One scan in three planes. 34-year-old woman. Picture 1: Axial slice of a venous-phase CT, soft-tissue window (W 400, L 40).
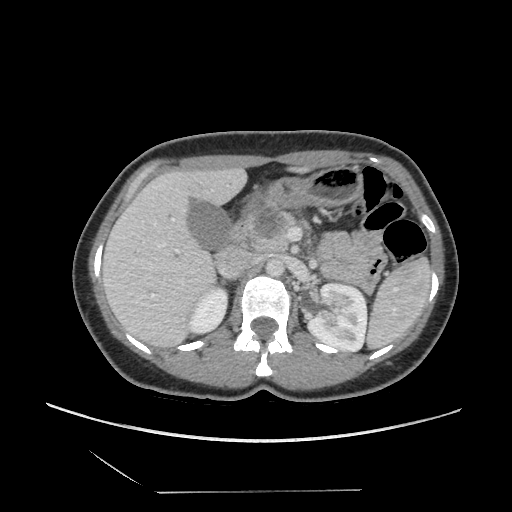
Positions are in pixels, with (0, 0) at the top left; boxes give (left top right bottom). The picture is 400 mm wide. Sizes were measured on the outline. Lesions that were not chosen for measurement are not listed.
Measured lesion:
- Mass in the head of the pancreas: 29 mm in long axis, mean 45 HU; box (251 205 286 239)
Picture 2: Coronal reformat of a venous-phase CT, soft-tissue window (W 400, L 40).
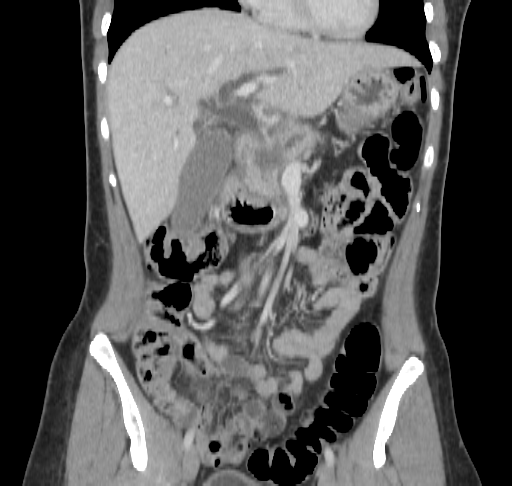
- Mass in the head of the pancreas: 40 × 25 mm, averaging 60 HU; box (251 137 289 181)
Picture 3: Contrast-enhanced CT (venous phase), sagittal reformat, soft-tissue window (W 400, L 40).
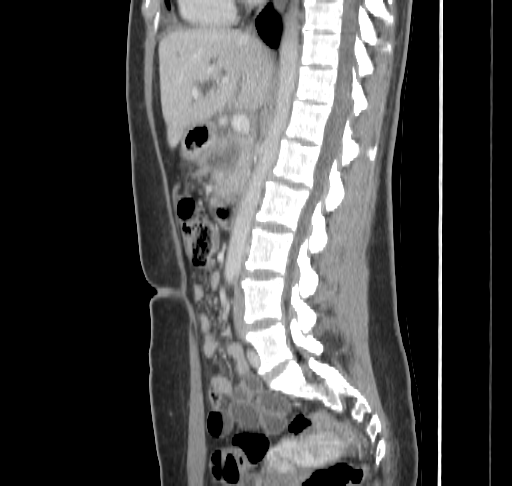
- Mass in the head of the pancreas: 36 × 26 mm, averaging 55 HU; box (205 137 240 181)
Over the whole scan the mass in the head of the pancreas measures 30 × 27 mm across and 35 mm from top to bottom, about 13 mL.
Pathology of the mass in the head of the pancreas: ductal adenocarcinoma of the pancreas.